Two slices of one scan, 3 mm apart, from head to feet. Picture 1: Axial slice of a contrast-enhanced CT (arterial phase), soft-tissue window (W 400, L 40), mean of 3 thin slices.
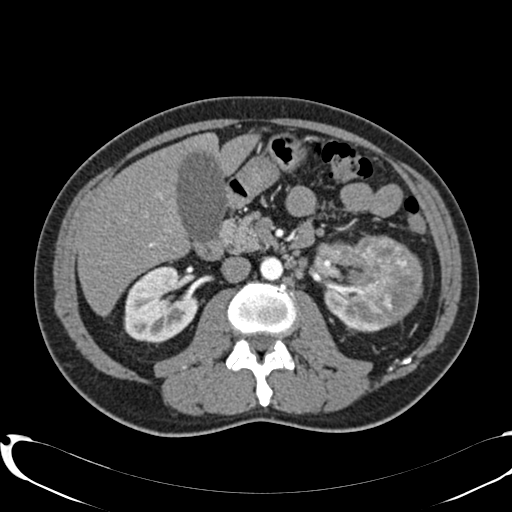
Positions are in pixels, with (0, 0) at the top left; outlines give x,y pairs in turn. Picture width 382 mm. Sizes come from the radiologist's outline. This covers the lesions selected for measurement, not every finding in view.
Outlined region in the left kidney: 6.9 × 5.2 cm, averaging 75 HU; outline (369,235,391,238,404,244,413,253,421,270,422,290,419,300,394,324,380,320,353,287,352,256,358,241).
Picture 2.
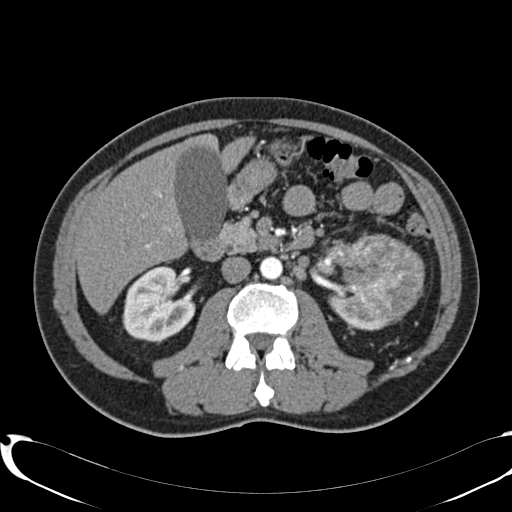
Region outlined for the tumor in the left kidney: 6.8 cm in long axis, averaging 75 HU; outline (371,233,389,235,412,248,419,257,424,273,423,290,416,305,389,322,379,322,365,313,344,269,344,257,349,246,360,237).
The tumor in the left kidney proved to be clear cell renal cell carcinoma.